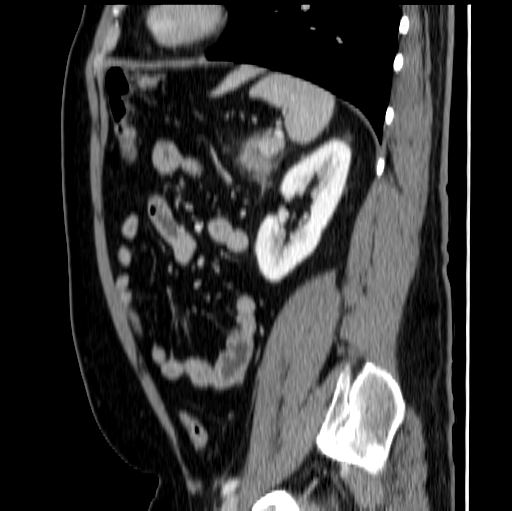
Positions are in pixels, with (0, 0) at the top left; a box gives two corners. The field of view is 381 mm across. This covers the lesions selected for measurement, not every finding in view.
Selected for measurement: The picture shows a pancreatic mass, 36 × 31 mm, about 75 HU; box x1=240 y1=134 x2=283 y2=170.
Sagittal reformat of a CT, soft-tissue window (W 360, L 60).